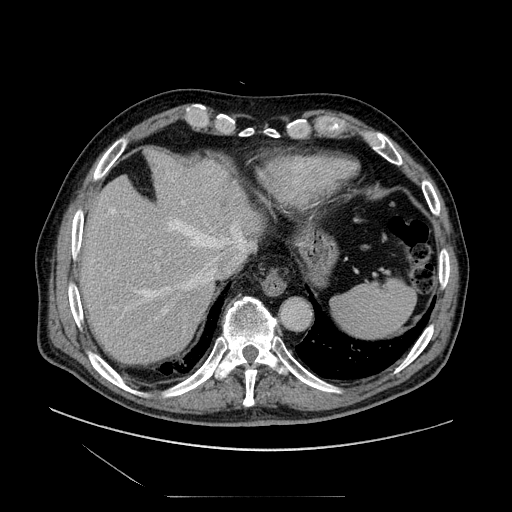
Picture 1: Axial slice of a contrast-enhanced CT (venous phase), soft-tissue window (W 350, L 50).
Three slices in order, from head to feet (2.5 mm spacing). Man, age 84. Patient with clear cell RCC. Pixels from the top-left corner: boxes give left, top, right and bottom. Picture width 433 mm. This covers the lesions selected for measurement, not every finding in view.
FINDINGS: The picture shows the outer part of the lesion in the liver, 0.8 cm in long axis; <box>226 175 234 182</box>.
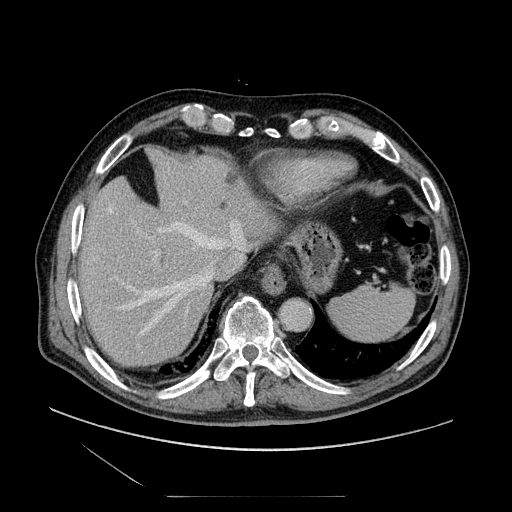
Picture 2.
FINDINGS: Lesion in the liver: 1.3 × 1.2 cm, averaging 25 HU; <box>224 171 238 185</box>.
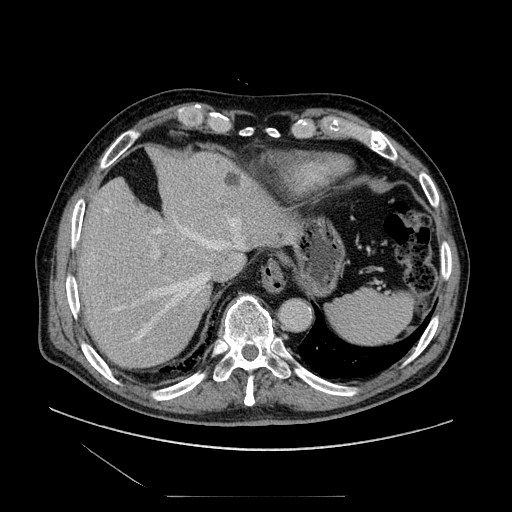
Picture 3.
FINDINGS: Lesion in the liver: 1.6 × 1.4 cm, averaging 25 HU; <box>223 171 240 187</box>.